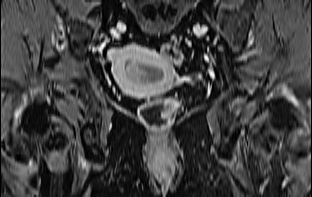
Coronal reformat of a post-contrast fat-suppressed T1-weighted MRI.
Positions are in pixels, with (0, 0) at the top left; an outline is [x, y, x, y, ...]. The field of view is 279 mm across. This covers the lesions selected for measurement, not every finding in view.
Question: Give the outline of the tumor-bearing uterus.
Answer: Outline [136, 43, 154, 49, 176, 71, 174, 84, 165, 93, 149, 97, 132, 97, 123, 93, 111, 72, 119, 47], 6.0 × 4.8 cm.
Tissue diagnosis of the tumor in the uterus: endometrioid endometrial carcinoma.